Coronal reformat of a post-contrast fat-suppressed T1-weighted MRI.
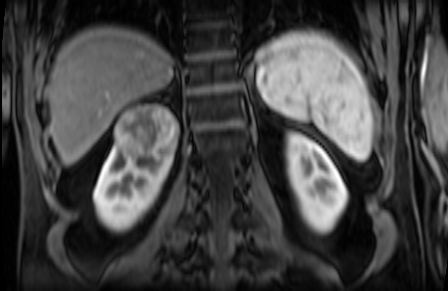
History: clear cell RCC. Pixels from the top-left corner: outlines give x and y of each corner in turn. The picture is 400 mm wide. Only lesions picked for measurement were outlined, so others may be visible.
Selected for measurement: Mass in the right kidney: 6.0 × 4.6 cm; <outline>135 104 162 104 174 115 179 133 173 144 154 153 134 156 125 153 115 144 113 135 116 118</outline>.